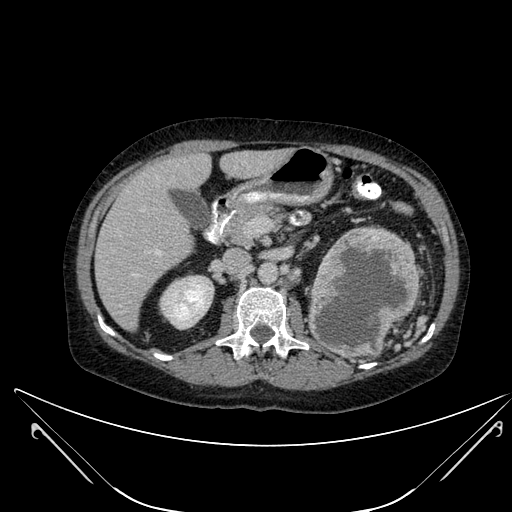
TECHNIQUE: Axial slice of a venous-phase CT, soft-tissue window.
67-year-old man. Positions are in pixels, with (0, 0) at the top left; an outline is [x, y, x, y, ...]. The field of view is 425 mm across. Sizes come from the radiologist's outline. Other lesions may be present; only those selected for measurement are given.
FINDINGS: Tumor in the left kidney: 11.1 × 8.4 cm; outline [363, 227, 384, 229, 400, 238, 412, 251, 418, 277, 415, 299, 410, 310, 388, 327, 379, 354, 347, 356, 335, 353, 316, 340, 309, 324, 311, 290, 317, 271, 329, 248, 349, 231].
IMPRESSION: Pathology of the tumor in the left kidney: clear cell renal cell carcinoma.